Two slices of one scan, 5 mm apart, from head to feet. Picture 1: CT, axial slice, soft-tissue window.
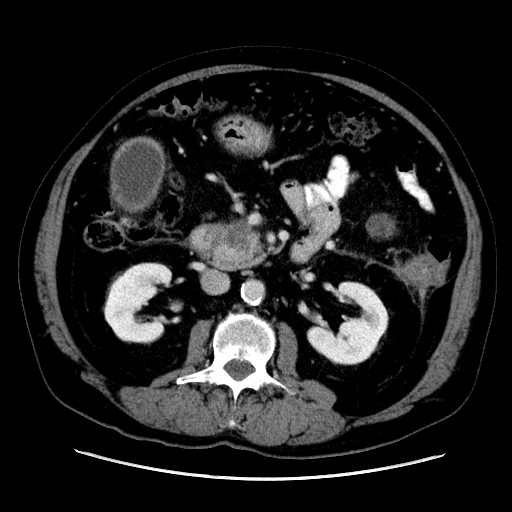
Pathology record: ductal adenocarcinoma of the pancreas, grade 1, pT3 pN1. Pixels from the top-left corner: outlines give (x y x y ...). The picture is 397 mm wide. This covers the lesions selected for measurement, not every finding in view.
Mass in the head of the pancreas: 3.6 cm in long axis; outline (240 219 247 219 251 227 248 243 242 249 217 244 205 233 205 227 208 224 229 225).
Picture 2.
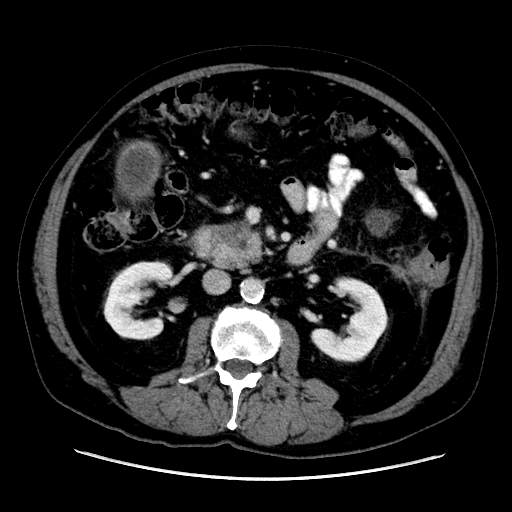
The picture shows a mass in the head of the pancreas, 3.3 × 2.2 cm; outline (245 221 249 223 252 231 247 245 239 249 215 241 210 233 210 228 215 224).